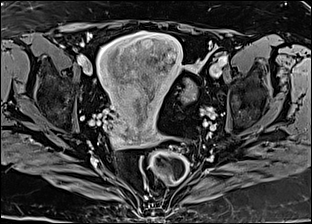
Picture 1: Axial slice of a post-contrast fat-suppressed T1-weighted MRI.
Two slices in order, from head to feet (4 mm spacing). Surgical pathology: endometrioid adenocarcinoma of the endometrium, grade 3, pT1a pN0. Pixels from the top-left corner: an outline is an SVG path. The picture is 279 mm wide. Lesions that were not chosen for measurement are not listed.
[{"finding": "uterus (wall and tumor together)", "details": "99 × 72 mm", "outline": "M140 31L169 34L181 46V65L164 98L152 134L146 138H133L125 130L120 115L112 106L100 82L96 68L97 56L105 45Z"}]
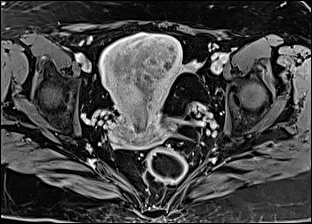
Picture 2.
[{"finding": "uterus (wall and tumor together)", "details": "99 × 70 mm", "outline": "M145 32L168 35L180 45L181 62L160 107L153 132L147 139L137 141L129 136L121 113L102 82L100 56L107 46L131 35Z"}]